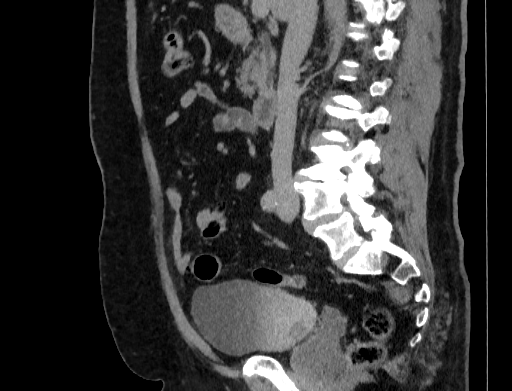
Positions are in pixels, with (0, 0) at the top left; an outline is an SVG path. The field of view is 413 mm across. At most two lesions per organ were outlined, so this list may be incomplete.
FINDINGS: The picture shows a bladder lesion, 24 × 12 mm; outline M298 320L308 321V328L301 335L295 338H286L283 336L286 330L294 321Z.
Sagittal reformat of a delayed-phase CT, soft-tissue window (W 350, L 50).